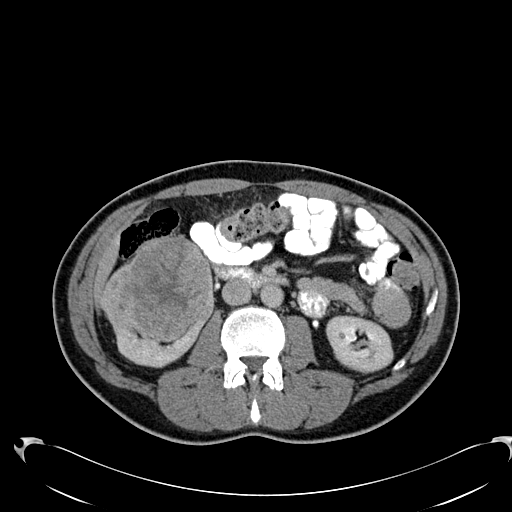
Picture 1: Delayed-phase CT, axial slice, soft-tissue window, mean of 3 thin slices.
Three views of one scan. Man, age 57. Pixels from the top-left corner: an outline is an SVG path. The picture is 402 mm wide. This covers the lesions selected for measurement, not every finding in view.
FINDINGS: The picture shows a tumor in the right kidney, 87 mm in long axis; outline M182 237L197 246L208 263L213 301L208 318L189 325L182 335L173 340L145 338L133 327L112 316L106 300L108 288L118 273L133 261L143 245L164 238Z.
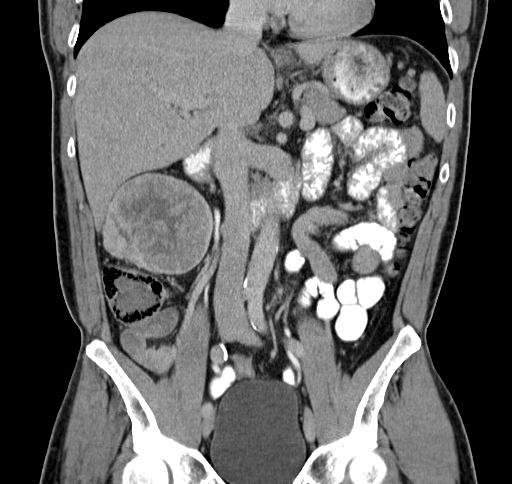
Picture 2: Coronal reformat of a delayed-phase CT, soft-tissue window (W 350, L 50).
FINDINGS: The picture shows a tumor in the right kidney, 86 mm in long axis; outline M143 173L164 174L188 183L203 197L211 214L210 233L202 258L193 268L180 274L154 273L139 266L127 254L128 247L118 233L123 229L106 213L116 191L131 178Z.
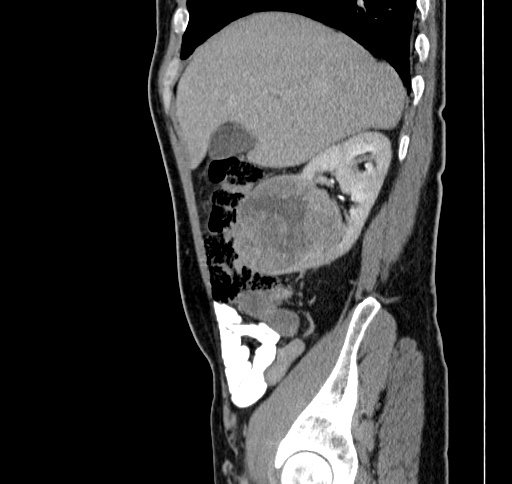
Picture 3: Delayed-phase CT, sagittal reformat, soft-tissue window (W 350, L 50).
FINDINGS: A tumor in the right kidney is seen (87 mm in long axis); outline M293 174L310 181L319 190H326L329 199L337 205L343 226L338 241L325 247L322 254L301 269L289 273H265L242 260L235 239L239 206L258 183L266 178Z.
Over the whole scan the tumor in the right kidney measures 88 × 76 mm across and 80 mm from top to bottom, about 250 mL.
IMPRESSION: The tumor in the right kidney proved to be renal cell carcinoma of the clear cell type.